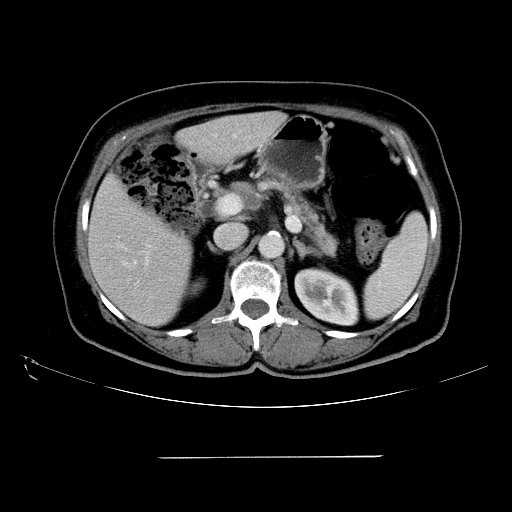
Contrast-enhanced CT, axial slice, soft-tissue window (W 300, L 70), mean of 3 thin slices.
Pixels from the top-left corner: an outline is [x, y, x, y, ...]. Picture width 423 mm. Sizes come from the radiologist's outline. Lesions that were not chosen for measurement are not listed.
The picture shows a mesenteric lymph node, 16 mm in short axis, about 70 HU; outline [234, 181, 245, 181, 250, 182, 256, 190, 255, 196, 259, 202, 258, 207, 252, 211, 245, 211, 244, 209, 243, 199, 239, 193, 232, 190, 230, 186, 231, 182].